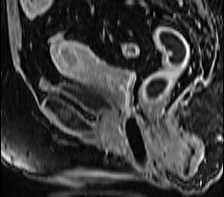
Sagittal reformat of a post-contrast fat-suppressed T1-weighted MRI.
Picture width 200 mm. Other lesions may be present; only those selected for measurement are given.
- Uterus with the tumor inside it: 75 × 34 mm
The tumor in the uterus proved to be endometrial carcinoma, endometrioid type.